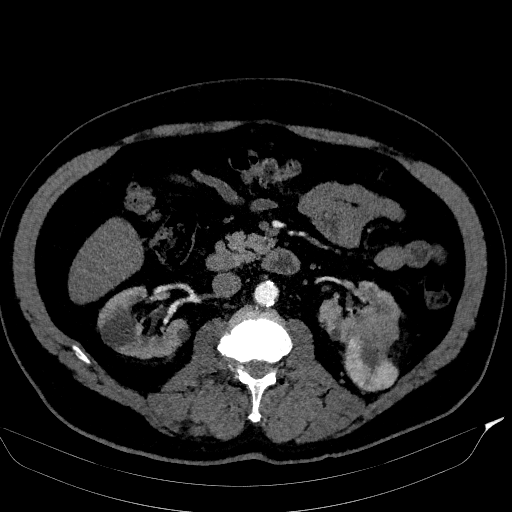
Picture 1: Axial slice of an arterial-phase CT, soft-tissue window (W 300, L 70).
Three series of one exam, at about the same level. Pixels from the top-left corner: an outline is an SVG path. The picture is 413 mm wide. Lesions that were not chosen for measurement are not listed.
FINDINGS: The picture shows a mass in the left kidney, 73 × 43 mm, averaging 55 HU; outline M373 302H382L394 307L397 314V331L389 358L397 375L389 386L369 391L357 386L347 372L346 345L362 309Z.
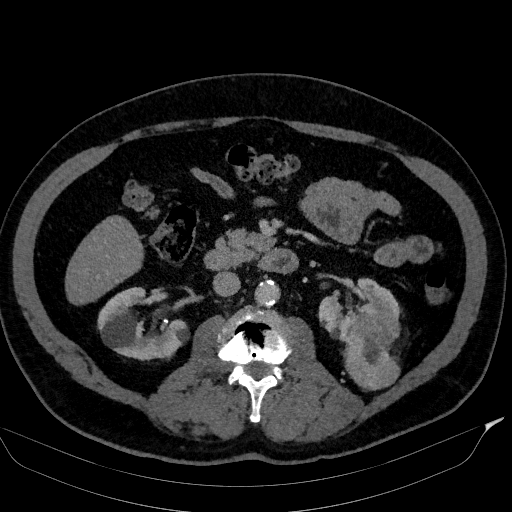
Picture 2: Contrast-enhanced CT (venous phase), axial slice, soft-tissue window (W 400, L 90).
FINDINGS: A mass in the left kidney is seen (70 mm in long axis, averaging 65 HU); outline M371 304H383L395 310L399 320V332L389 351L398 365V372L389 385L369 389L356 384L345 364L346 344L355 317Z.
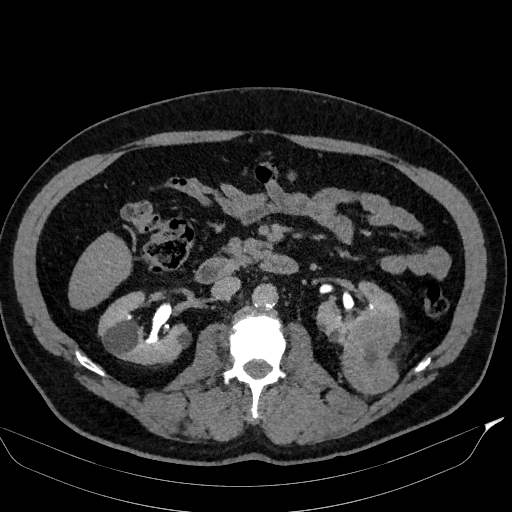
Picture 3: Delayed-phase CT, axial slice, soft-tissue window (W 350, L 50).
FINDINGS: A mass in the left kidney is seen (70 mm in long axis, averaging 45 HU); outline M375 308L388 311L398 323L399 336L389 354L396 367L397 376L390 387L369 393L354 388L342 366L344 348L339 340V330L343 323Z.
Mean attenuation of the mass in the left kidney: 55 HU on picture 1 (arterial phase), 65 HU on picture 2 (venous phase) and 45 HU on picture 3 (delayed phase).
IMPRESSION: The mass in the left kidney proved to be clear cell RCC.